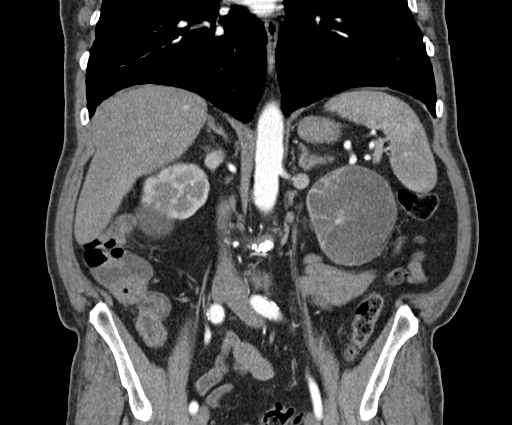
TECHNIQUE: Arterial-phase CT, coronal reformat, soft-tissue window.
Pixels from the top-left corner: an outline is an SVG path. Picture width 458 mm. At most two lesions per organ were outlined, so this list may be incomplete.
FINDINGS: Left renal mass: 91 × 81 mm; outline M351 164L371 170L386 180L395 202L396 218L380 254L363 264L344 265L331 260L322 251L306 203L308 191L316 180L326 173Z.
IMPRESSION: Pathology of the left renal mass: clear cell RCC.